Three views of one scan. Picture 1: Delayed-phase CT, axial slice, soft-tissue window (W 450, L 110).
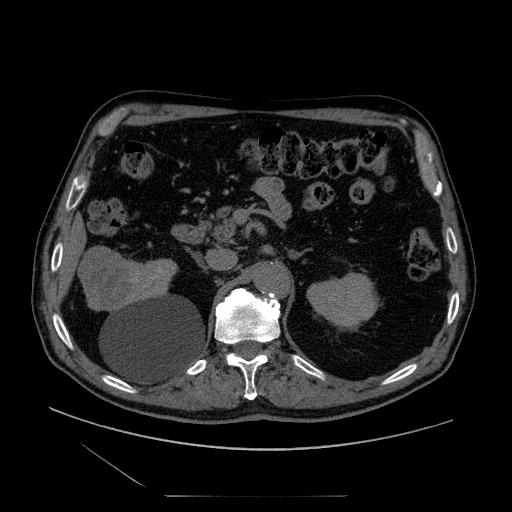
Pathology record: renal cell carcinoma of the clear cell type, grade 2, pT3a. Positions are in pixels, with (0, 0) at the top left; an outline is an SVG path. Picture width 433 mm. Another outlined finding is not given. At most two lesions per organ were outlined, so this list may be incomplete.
FINDINGS: A right renal mass is seen (5.7 cm in long axis, averaging 50 HU); outline M93 246H103L115 251L129 261L132 267L134 284L131 294L115 309L95 310L87 305L77 270L83 254Z.
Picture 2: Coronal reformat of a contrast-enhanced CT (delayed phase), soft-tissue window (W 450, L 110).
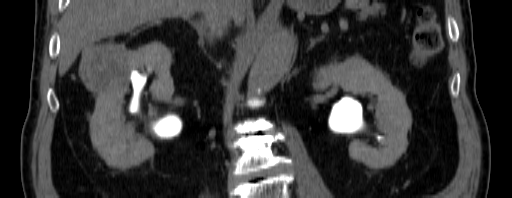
FINDINGS: The picture shows a right renal mass, 5.1 cm in long axis, about 50 HU; outline M103 41L122 42L134 62L128 87L112 94L91 93L78 72L82 50L87 44Z.
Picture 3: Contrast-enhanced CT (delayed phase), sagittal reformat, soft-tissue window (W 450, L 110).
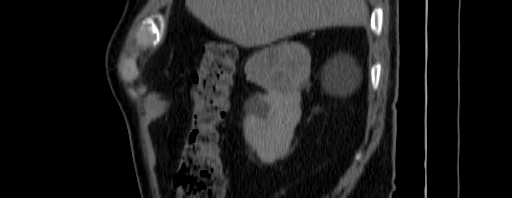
FINDINGS: The picture shows a right renal mass, 5.7 × 4.4 cm, about 55 HU; outline M298 41L307 48L310 56L307 81L288 94H277L251 81L245 71L249 56L270 44Z.
Over the whole scan the right renal mass measures 5.7 × 4.5 cm across and 4.8 cm from top to bottom, about 62 mL.